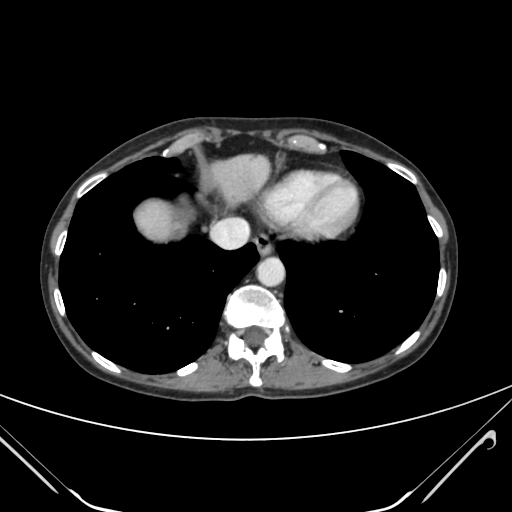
Picture 1: Axial slice of a contrast-enhanced CT, soft-tissue window (W 400, L 50).
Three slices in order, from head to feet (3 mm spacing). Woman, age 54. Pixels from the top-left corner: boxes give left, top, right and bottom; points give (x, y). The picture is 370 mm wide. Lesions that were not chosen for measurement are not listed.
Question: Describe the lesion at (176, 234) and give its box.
Answer: Outer part of the hepatic mass, 12 mm in long axis; <box>170 225 185 237</box>.
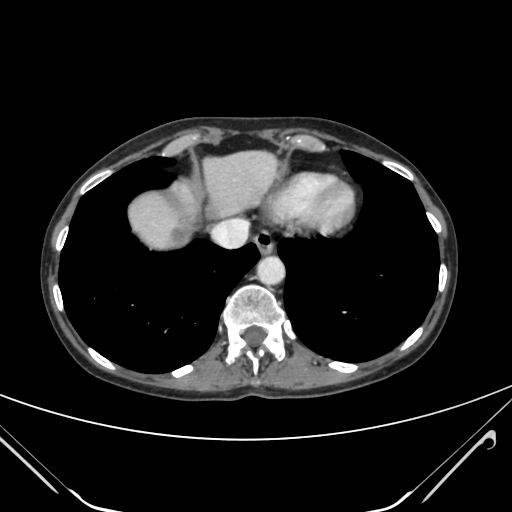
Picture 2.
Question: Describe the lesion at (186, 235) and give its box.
Answer: Outer part of the hepatic mass, 19 × 15 mm; <box>168 224 190 245</box>.
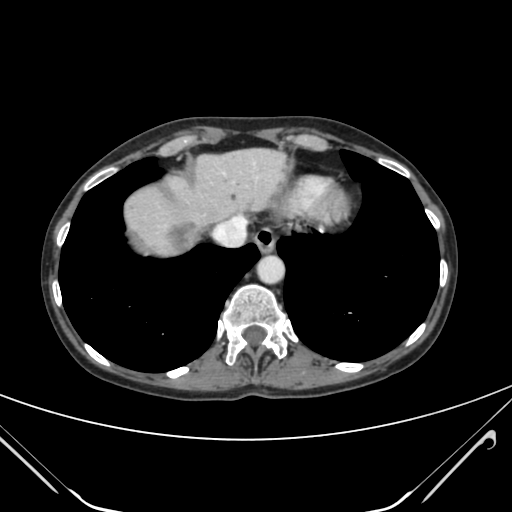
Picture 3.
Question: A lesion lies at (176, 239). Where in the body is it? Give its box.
Answer: Hepatic mass, 26 × 21 mm, about 75 HU; <box>166 221 198 251</box>.